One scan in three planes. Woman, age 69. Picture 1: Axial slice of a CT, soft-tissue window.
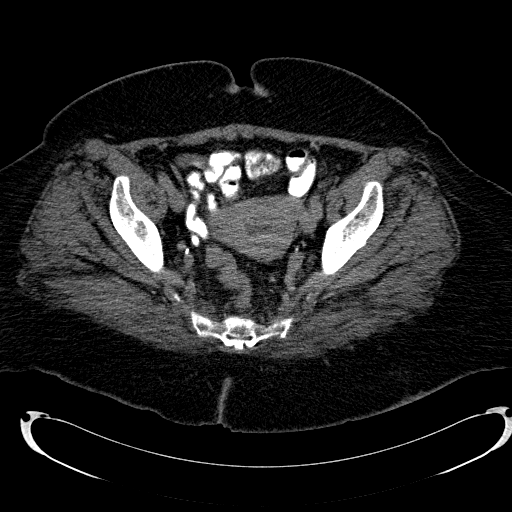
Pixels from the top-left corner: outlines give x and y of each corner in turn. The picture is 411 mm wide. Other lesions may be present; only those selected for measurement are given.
The picture shows a tumor in the uterus, 3.4 × 1.3 cm; <outline>276 220 283 222 284 226 283 233 279 235 262 234 256 237 247 236 242 229 243 222 248 221 265 224</outline>.
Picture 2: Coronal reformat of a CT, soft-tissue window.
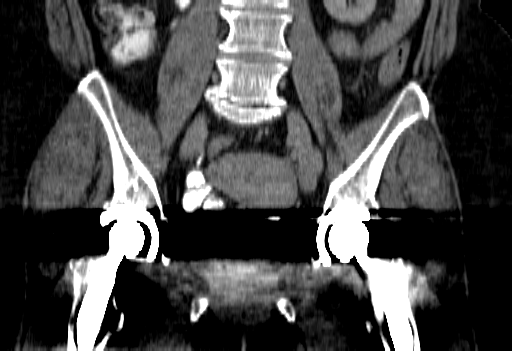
A tumor in the uterus is seen (3.4 × 1.4 cm); <outline>246 172 254 172 260 176 263 176 268 172 274 175 277 176 283 180 283 182 279 189 266 189 262 186 247 185 243 182 242 176</outline>.
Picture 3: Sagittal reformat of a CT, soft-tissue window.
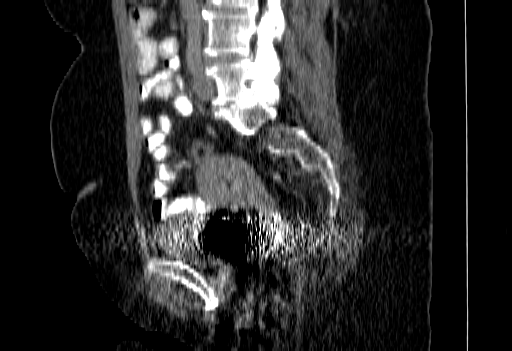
The picture shows a tumor in the uterus, 2.1 × 1.0 cm; <outline>223 172 228 178 234 180 233 185 229 189 225 189 220 180 213 178 210 173</outline>.
In three dimensions the tumor in the uterus is 3.4 × 1.3 cm across and 1.5 cm from top to bottom, with a volume near 4.1 mL.
The tumor in the uterus proved to be endometrioid adenocarcinoma of the endometrium.